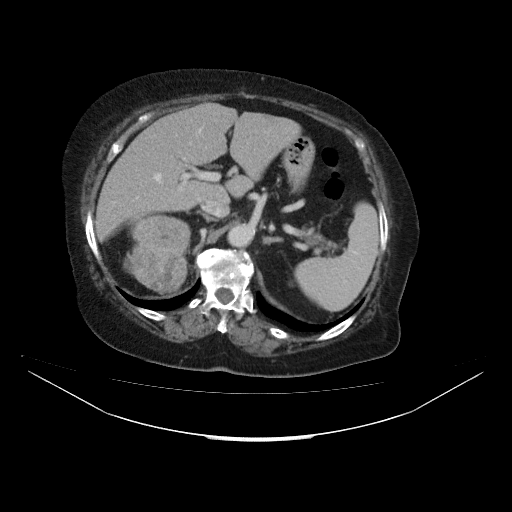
Picture 1: Axial slice of a contrast-enhanced CT (venous phase), soft-tissue window (W 400, L 40).
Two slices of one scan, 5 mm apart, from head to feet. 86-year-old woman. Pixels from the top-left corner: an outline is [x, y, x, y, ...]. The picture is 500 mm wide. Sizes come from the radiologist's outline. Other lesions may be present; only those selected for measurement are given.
Outlined region in the right kidney: 77 × 65 mm, mean 65 HU; outline [150, 215, 181, 220, 188, 224, 190, 232, 183, 255, 186, 276, 180, 286, 170, 291, 159, 291, 145, 285, 123, 266, 125, 255, 136, 245, 132, 233, 134, 224]. The picture shows the outer part of the venous tumor thrombus, 17 × 10 mm; outline [208, 201, 217, 206, 217, 210, 214, 213, 210, 213, 202, 208, 201, 203].
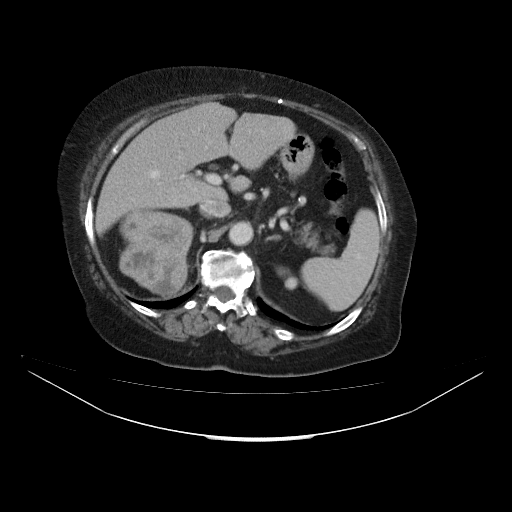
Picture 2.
The picture shows the outlined region in the right kidney, 89 mm in long axis, averaging 65 HU; outline [159, 211, 185, 219, 192, 227, 185, 260, 186, 276, 183, 283, 174, 292, 167, 294, 155, 292, 122, 271, 120, 258, 128, 243, 121, 234, 120, 226, 124, 217, 131, 213]. The edge of the venous tumor thrombus is seen (22 × 11 mm); outline [204, 200, 209, 200, 220, 206, 220, 210, 216, 213, 210, 213, 201, 208, 200, 202].
Tissue diagnosis of the tumor in the right kidney: clear cell RCC.